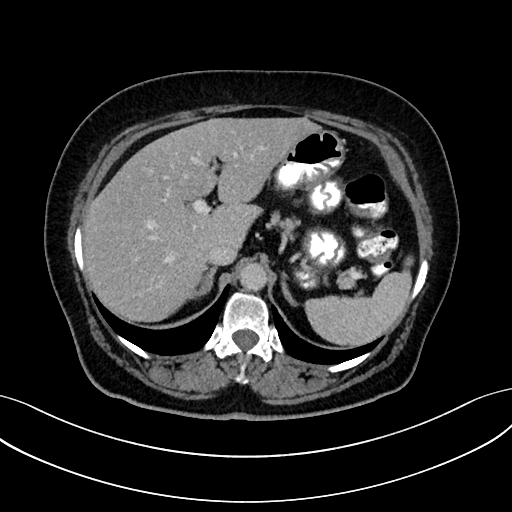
Picture 1: Contrast-enhanced CT (venous phase), axial slice, soft-tissue window (W 360, L 60), mean of 3 thin slices.
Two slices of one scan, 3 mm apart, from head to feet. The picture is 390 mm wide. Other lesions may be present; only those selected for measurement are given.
- Outer part of the mass in the right adrenal gland: 19 mm in long axis
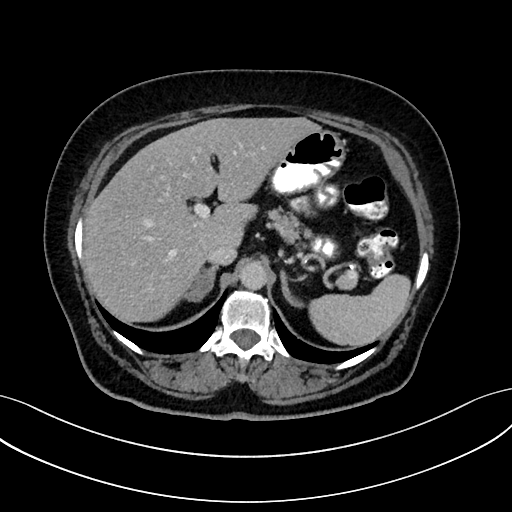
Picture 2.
- Mass in the right adrenal gland: 30 mm in long axis, mean 50 HU